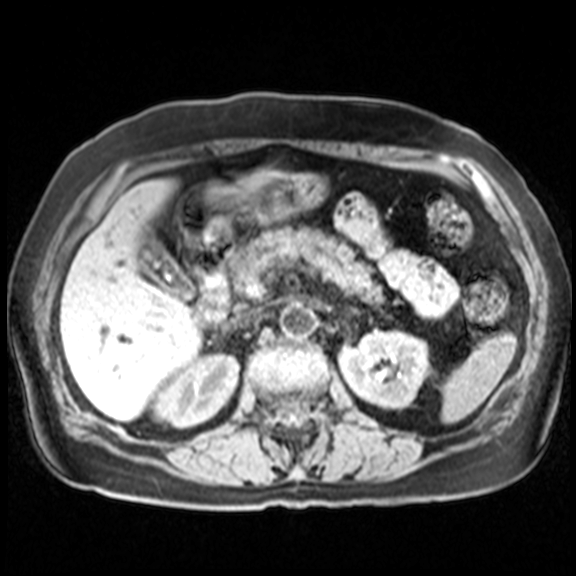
Picture 1: Axial slice of a fat-suppressed T1-weighted MRI.
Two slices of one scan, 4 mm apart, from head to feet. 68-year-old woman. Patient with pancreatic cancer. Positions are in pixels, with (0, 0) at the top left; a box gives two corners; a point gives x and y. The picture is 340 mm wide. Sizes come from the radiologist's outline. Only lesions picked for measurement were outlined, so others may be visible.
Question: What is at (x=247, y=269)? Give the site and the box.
Answer: Outer part of the tumor in the pancreas, 19 × 16 mm; box x1=228 y1=247 x2=257 y2=276.
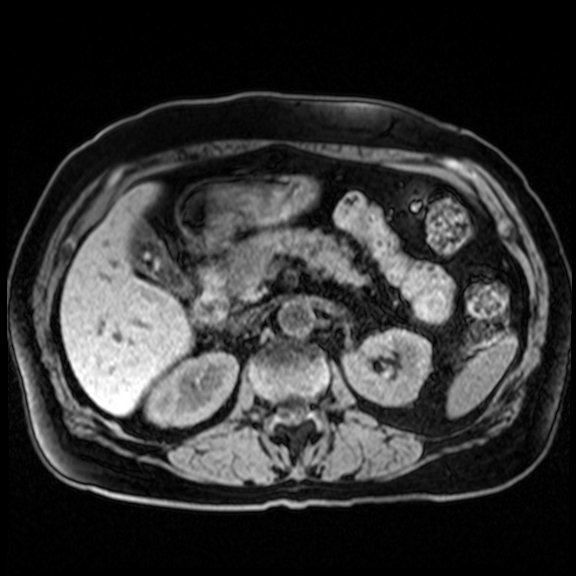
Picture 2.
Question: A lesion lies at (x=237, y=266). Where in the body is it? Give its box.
Answer: Tumor in the pancreas, 34 mm in long axis; box x1=222 y1=245 x2=271 y2=291.